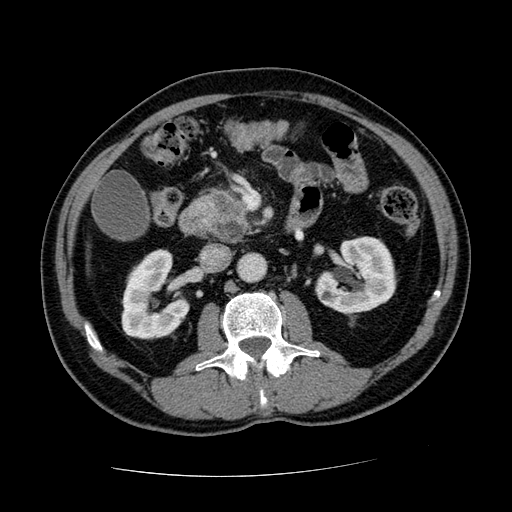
Axial slice of a CT, soft-tissue window (W 360, L 60).
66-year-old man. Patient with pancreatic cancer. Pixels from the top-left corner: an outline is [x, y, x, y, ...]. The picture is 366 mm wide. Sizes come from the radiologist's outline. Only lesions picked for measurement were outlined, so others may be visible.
[{"finding": "outlined region in the pancreas", "details": "42 × 34 mm", "outline": "[222, 190, 230, 192, 245, 207, 247, 223, 243, 234, 237, 239, 228, 240, 209, 233, 192, 209, 194, 203, 205, 195]"}]